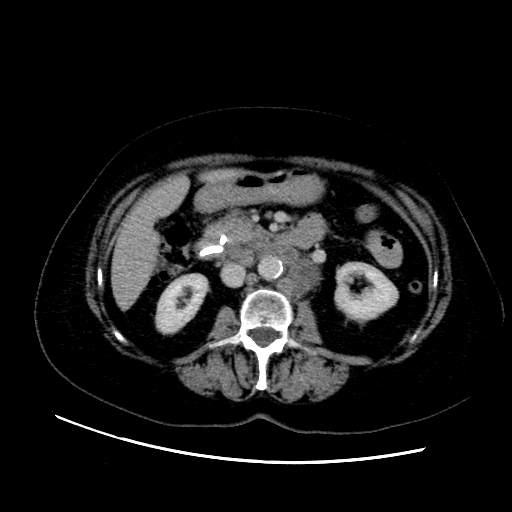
Picture 1: Contrast-enhanced CT, axial slice, soft-tissue window (W 300, L 70).
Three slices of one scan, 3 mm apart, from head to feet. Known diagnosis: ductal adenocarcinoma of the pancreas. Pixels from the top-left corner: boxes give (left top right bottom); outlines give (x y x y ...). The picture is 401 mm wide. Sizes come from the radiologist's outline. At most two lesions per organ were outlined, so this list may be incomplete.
[{"finding": "para-aortic lymph node (no. 1)", "details": "1.3 cm in short axis, about 70 HU", "outline": "(247 249 252 251 254 258 253 265 247 266 238 262 237 255 239 250)"}, {"finding": "para-aortic lymph node (no. 2)", "details": "2.6 × 2.1 cm, mean 40 HU", "outline": "(298 259 304 259 310 261 316 265 318 269 319 277 318 281 315 284 308 286 298 284 291 279 288 273 289 265 294 261)"}]
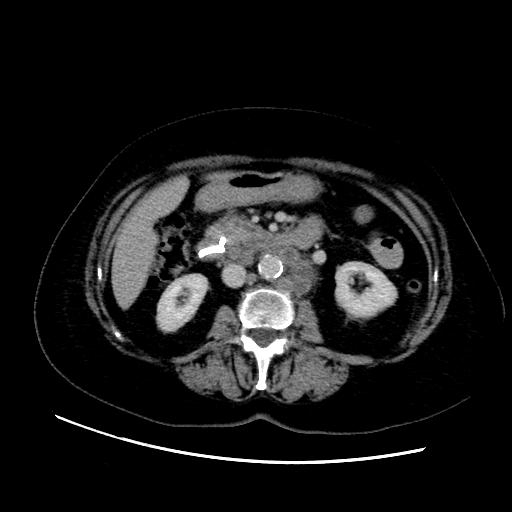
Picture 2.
[{"finding": "edge of the para-aortic lymph node (no. 1)", "details": "1.2 cm in short axis", "outline": "(241 251 249 251 253 253 253 258 251 264 245 264 240 262 239 256)"}, {"finding": "para-aortic lymph node (no. 2)", "details": "2.1 × 1.5 cm, averaging 40 HU", "outline": "(296 262 309 263 314 273 313 281 307 282 295 278 292 273 292 266)"}]
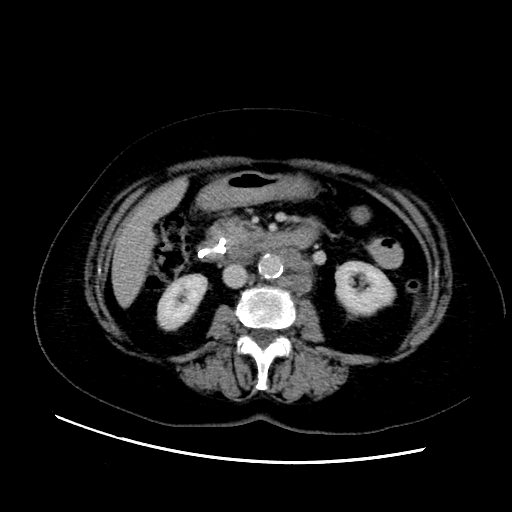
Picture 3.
[{"finding": "outer part of the para-aortic lymph node (no. 2)", "details": "0.6 cm in short axis", "box": "(300 268 312 278)"}]